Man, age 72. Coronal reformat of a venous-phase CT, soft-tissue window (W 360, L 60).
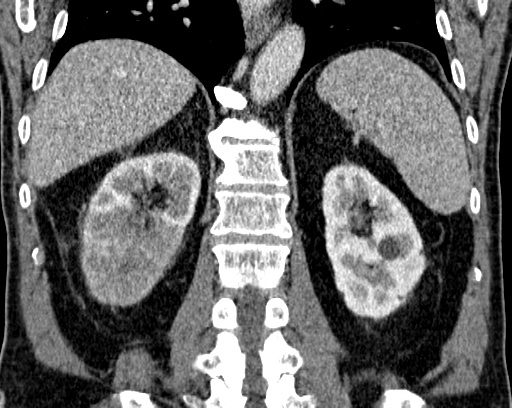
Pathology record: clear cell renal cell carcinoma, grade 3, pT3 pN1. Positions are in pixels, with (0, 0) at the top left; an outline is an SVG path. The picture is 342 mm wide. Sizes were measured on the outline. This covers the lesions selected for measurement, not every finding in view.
- Region outlined for the tumor in the right kidney: 76 × 63 mm, averaging 80 HU; outline M115 208L157 216L183 230L181 242L148 294L130 305H114L94 299L83 276V226L92 216Z